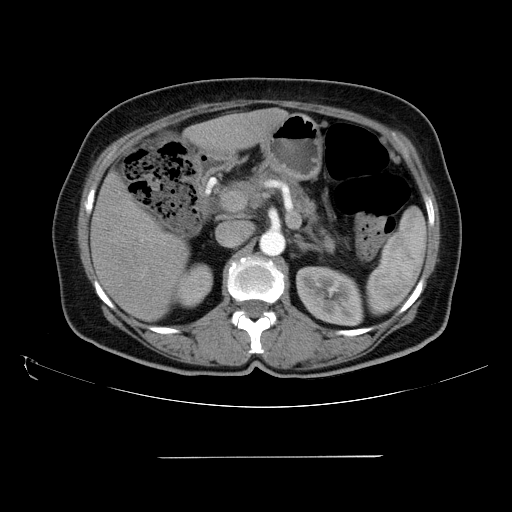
Contrast-enhanced CT, axial slice, soft-tissue window.
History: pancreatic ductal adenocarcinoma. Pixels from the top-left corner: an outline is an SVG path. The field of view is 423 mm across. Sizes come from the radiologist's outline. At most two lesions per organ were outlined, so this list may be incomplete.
Selected for measurement:
- Mesenteric lymph node: 1.3 cm in short axis; outline M246 181L254 184L261 196L260 206L251 207L248 199L239 190L233 188L232 182Z